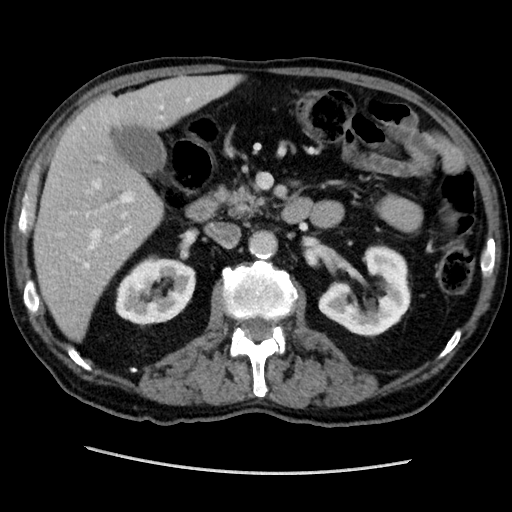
TECHNIQUE: Axial slice of a contrast-enhanced CT, soft-tissue window (W 360, L 60).
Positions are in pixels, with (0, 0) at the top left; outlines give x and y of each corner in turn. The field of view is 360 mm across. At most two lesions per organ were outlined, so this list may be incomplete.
FINDINGS: Mass in the pancreas: 2.8 × 2.3 cm, averaging 55 HU; <outline>233 188 246 188 260 196 262 200 262 205 260 208 260 215 253 217 236 217 230 215 226 211 225 206 226 197 229 192</outline>.